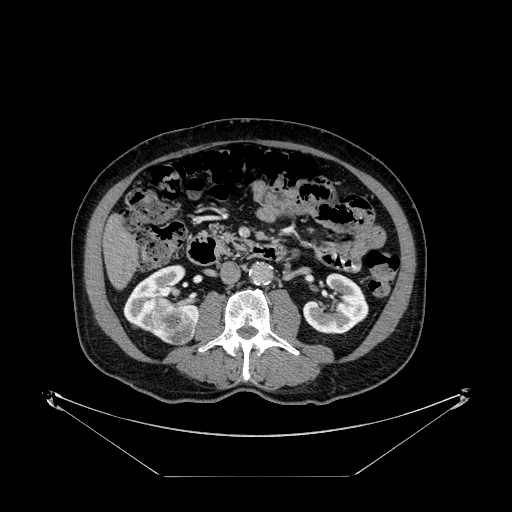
Picture 1: Contrast-enhanced CT, axial slice, soft-tissue window (W 350, L 50), mean of 5 thin slices.
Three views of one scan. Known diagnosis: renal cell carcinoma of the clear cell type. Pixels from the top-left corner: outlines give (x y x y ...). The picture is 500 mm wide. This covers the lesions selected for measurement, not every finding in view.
[{"finding": "mass in the right kidney", "details": "52 × 40 mm, mean 95 HU", "outline": "(164 298 169 303 184 308 190 312 195 324 191 339 187 343 180 344 170 343 154 333 152 312 157 299)"}]
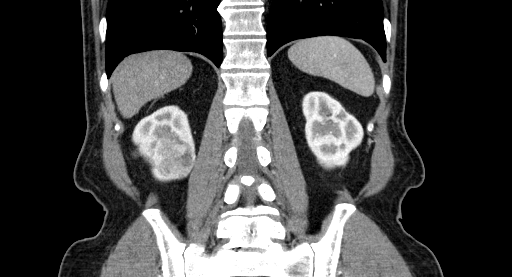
Picture 2: Coronal reformat of a contrast-enhanced CT, soft-tissue window (W 350, L 50).
[{"finding": "mass in the right kidney", "details": "60 mm in long axis, mean 110 HU", "outline": "(171 122 181 132 193 151 194 160 185 176 171 177 154 172 155 143 147 136 155 123)"}]
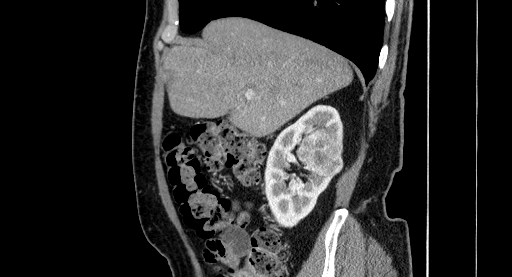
Picture 3: Sagittal reformat of a contrast-enhanced CT, soft-tissue window (W 350, L 50).
[{"finding": "mass in the right kidney", "details": "60 × 48 mm, mean 110 HU", "outline": "(339 118 342 125 340 157 342 166 338 172 329 176 322 176 309 170 298 158 296 151 306 136 324 128 331 120)"}]
In three dimensions the mass in the right kidney is 53 × 40 mm across and 59 mm from top to bottom, with a volume near 52 mL. Its size fits the recorded stage, pT1b.